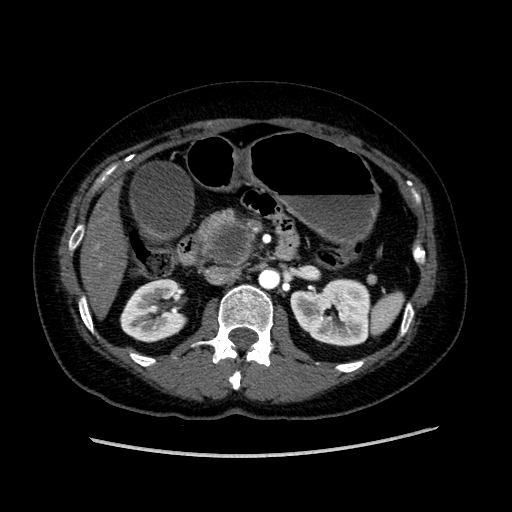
Picture 1: Contrast-enhanced CT, axial slice, soft-tissue window.
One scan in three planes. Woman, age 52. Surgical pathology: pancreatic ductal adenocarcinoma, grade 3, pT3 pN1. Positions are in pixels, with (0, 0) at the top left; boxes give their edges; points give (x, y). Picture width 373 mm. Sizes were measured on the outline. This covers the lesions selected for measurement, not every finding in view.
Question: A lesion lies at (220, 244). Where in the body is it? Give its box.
Answer: Mass in the head of the pancreas, 3.2 × 2.6 cm; box (left=209, top=224, right=247, bottom=260).
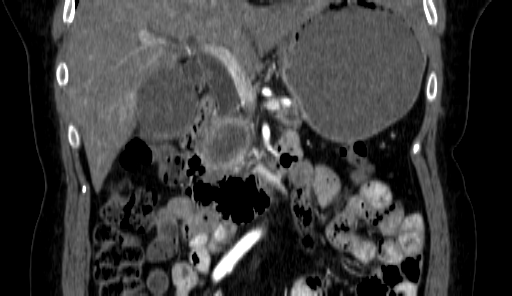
Picture 2: Coronal reformat of a contrast-enhanced CT, soft-tissue window.
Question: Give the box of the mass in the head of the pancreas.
Answer: Box (left=205, top=123, right=249, bottom=166), 4.1 × 2.5 cm.
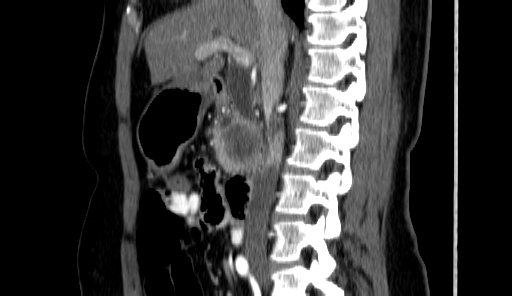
Picture 3: Contrast-enhanced CT, sagittal reformat, soft-tissue window.
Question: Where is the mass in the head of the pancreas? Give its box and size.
Answer: Box (left=220, top=123, right=260, bottom=166), 3.3 × 2.7 cm.
In three dimensions the mass in the head of the pancreas is 3.2 × 2.6 × 3.2 cm (long axis, short axis, height), with a volume near 13 mL.